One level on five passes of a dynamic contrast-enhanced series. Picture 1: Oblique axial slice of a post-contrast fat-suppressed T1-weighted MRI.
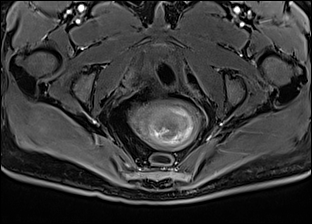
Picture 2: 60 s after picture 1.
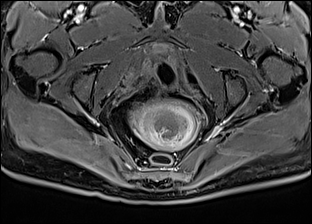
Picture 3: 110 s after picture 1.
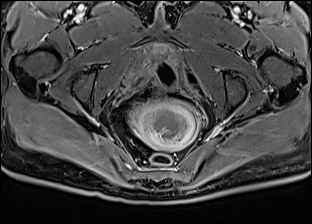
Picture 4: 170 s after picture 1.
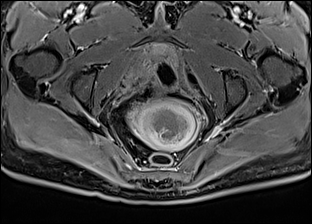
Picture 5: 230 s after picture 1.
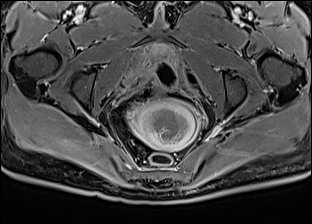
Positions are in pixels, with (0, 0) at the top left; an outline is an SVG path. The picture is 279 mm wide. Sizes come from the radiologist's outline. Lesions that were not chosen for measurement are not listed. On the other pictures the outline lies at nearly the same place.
- Uterus: 52 mm in long axis; outline M159 100H167L184 106L193 115L194 123L189 139L176 148L163 149L145 139L138 122L140 112L145 105Z